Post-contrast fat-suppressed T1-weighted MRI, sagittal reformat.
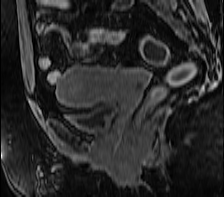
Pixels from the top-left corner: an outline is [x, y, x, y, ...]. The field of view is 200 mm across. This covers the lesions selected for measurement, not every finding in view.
[{"finding": "uterus with the tumor inside it", "details": "89 × 41 mm", "outline": "[72, 65, 142, 67, 152, 72, 136, 104, 101, 100, 84, 109, 73, 109, 58, 102, 56, 96, 56, 83]"}]
Pathology of the tumor in the uterus: endometrioid adenocarcinoma of the endometrium.